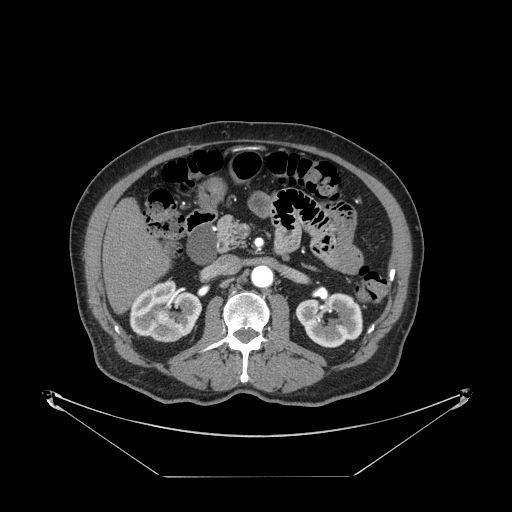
Picture 1: Contrast-enhanced CT, axial slice, soft-tissue window (W 400, L 40), mean of 5 thin slices.
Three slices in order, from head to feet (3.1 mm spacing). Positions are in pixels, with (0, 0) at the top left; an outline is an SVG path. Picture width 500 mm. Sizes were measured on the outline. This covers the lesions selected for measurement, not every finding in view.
The picture shows the outer part of the mass in the right kidney, 21 mm in long axis; outline M158 311L167 312L173 322L172 327L166 328L156 320Z.
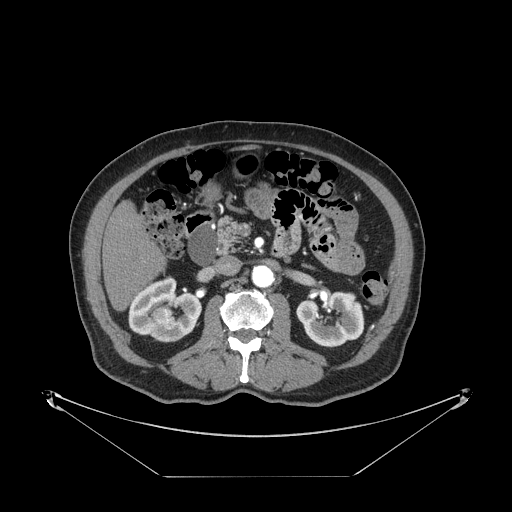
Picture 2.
The outer part of the mass in the right kidney is seen (26 × 22 mm); outline M161 307L169 308L172 316L176 322L175 327L167 331L160 328L152 318L153 312Z.
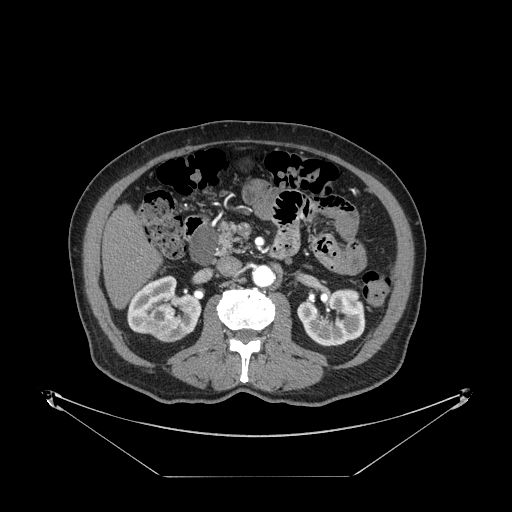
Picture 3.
Mass in the right kidney: 30 × 24 mm, averaging 105 HU; outline M162 304H166L173 309L172 317L177 323L175 329L168 333L159 331L150 319L152 310Z.
Pathology of the mass in the right kidney: renal cell carcinoma of the clear cell type.